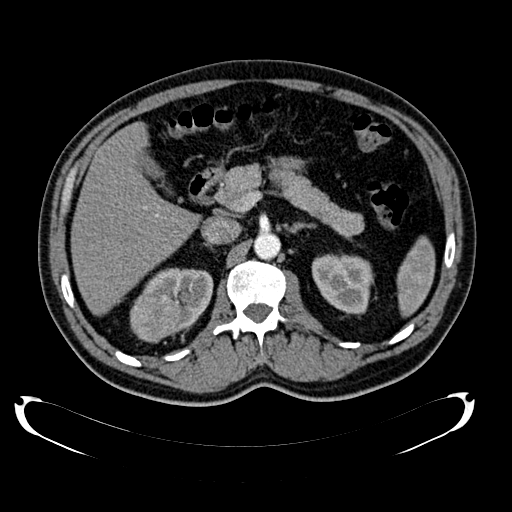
Picture 1: Axial slice of an arterial-phase CT, soft-tissue window (W 350, L 50), mean of 3 thin slices.
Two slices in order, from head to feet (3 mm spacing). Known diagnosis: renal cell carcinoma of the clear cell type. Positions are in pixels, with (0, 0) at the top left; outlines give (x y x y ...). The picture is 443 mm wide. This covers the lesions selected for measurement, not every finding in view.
FINDINGS: A tumor in the right kidney is seen (4.5 × 4.2 cm, averaging 75 HU); outline (155 291 162 292 171 296 177 302 179 308 178 321 175 328 167 335 153 340 144 339 132 327 132 305 134 300 143 293).
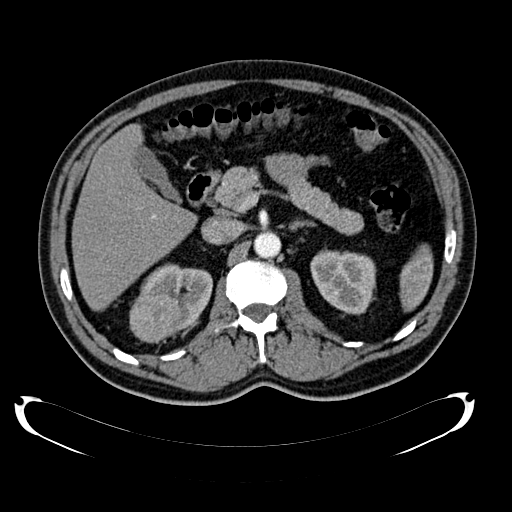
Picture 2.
FINDINGS: A tumor in the right kidney is seen (4.6 × 4.1 cm, about 75 HU); outline (158 293 167 295 177 301 180 310 180 320 177 328 164 337 152 341 143 340 134 333 131 327 131 306 138 297 143 295).